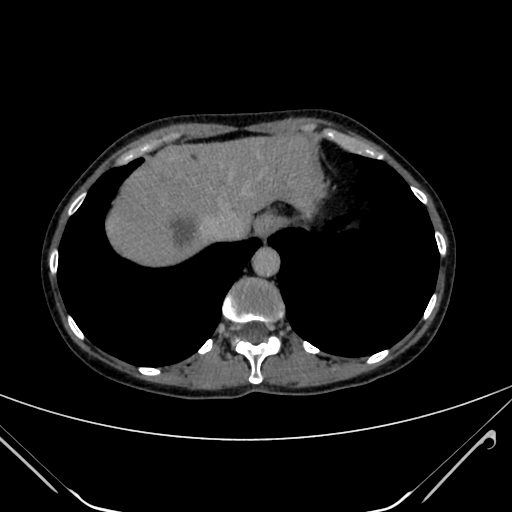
Picture 1: Axial slice of a contrast-enhanced CT, soft-tissue window.
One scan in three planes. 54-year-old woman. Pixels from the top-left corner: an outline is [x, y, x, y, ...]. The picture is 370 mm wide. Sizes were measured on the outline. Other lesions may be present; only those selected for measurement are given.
- Mass in the liver: 31 mm in long axis; outline [181, 209, 191, 209, 198, 214, 201, 223, 200, 241, 196, 247, 189, 250, 179, 250, 174, 247, 169, 237, 169, 219, 174, 211]
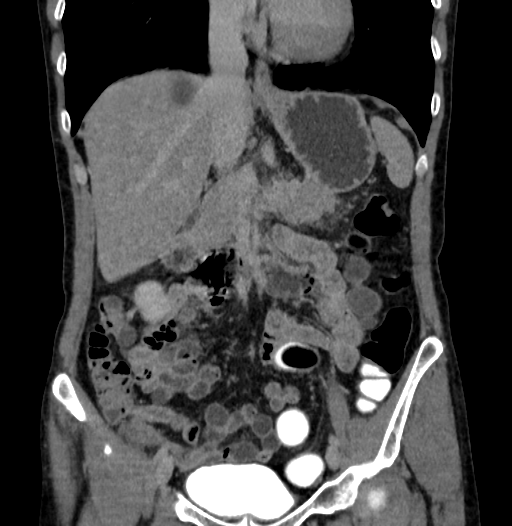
Picture 2: Contrast-enhanced CT, coronal reformat, soft-tissue window.
- Mass in the liver: 26 × 25 mm; outline [175, 75, 190, 75, 200, 83, 201, 90, 192, 106, 177, 106, 173, 104, 167, 97, 169, 92, 168, 83, 171, 81]
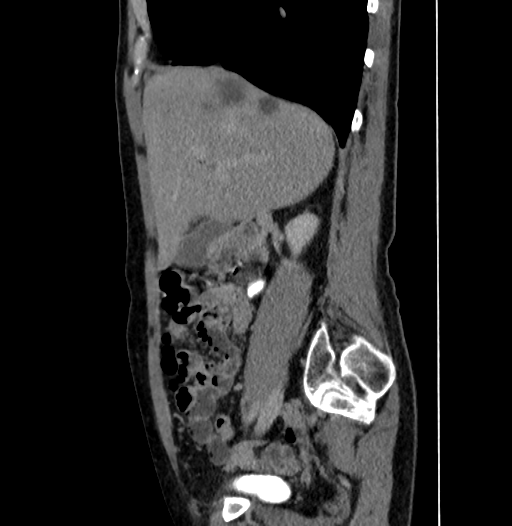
Picture 3: Sagittal reformat of a contrast-enhanced CT, soft-tissue window (W 400, L 90).
- Mass in the liver: 31 × 23 mm; outline [219, 75, 234, 75, 240, 80, 244, 80, 251, 85, 251, 88, 247, 91, 248, 97, 239, 106, 220, 106, 210, 94, 211, 93, 209, 89, 210, 83, 213, 81, 214, 79, 217, 78]
- Lesion in the liver: 21 × 16 mm; outline [270, 96, 279, 98, 280, 103, 277, 111, 270, 115, 256, 115, 254, 111, 254, 104, 257, 97]
In three dimensions the mass in the liver is 31 × 25 mm across and 23 mm from top to bottom, with a volume near 9.1 mL.